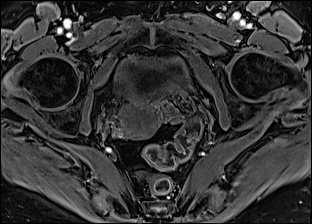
Picture 1: Oblique axial slice of a post-contrast fat-suppressed T1-weighted MRI.
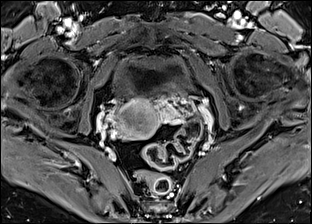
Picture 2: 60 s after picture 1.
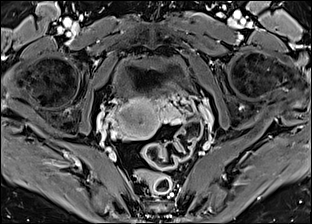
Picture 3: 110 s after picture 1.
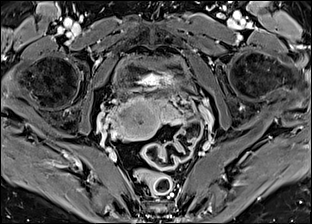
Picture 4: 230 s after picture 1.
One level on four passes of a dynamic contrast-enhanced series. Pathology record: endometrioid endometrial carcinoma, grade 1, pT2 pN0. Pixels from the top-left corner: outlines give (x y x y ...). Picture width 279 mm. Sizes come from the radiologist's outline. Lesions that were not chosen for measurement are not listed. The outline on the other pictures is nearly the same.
FINDINGS: Uterus (wall and tumor together): 40 × 36 mm; outline (137 99 149 101 155 105 159 120 156 130 151 137 146 139 130 139 118 131 115 116 118 109 126 102).
Signal of the uterus (wall and tumor together), relative to picture 1: 2.2× on picture 2, 2.2× on picture 3 and 2.3× on picture 4.